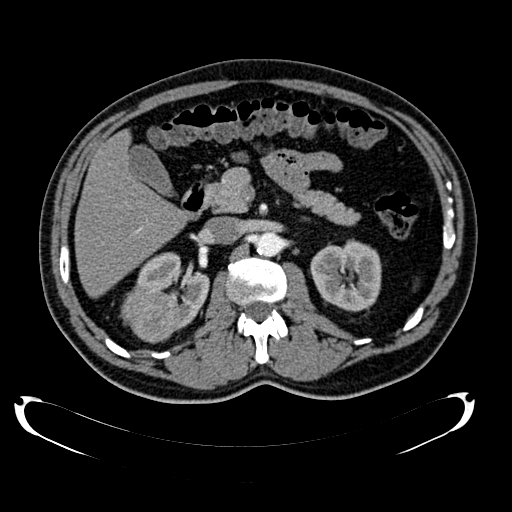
Picture 1: Contrast-enhanced CT (arterial phase), axial slice, soft-tissue window (W 350, L 50), mean of 3 thin slices.
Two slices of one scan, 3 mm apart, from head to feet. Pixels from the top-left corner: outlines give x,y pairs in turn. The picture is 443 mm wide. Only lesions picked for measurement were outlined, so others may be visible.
FINDINGS: The picture shows a right renal mass, 5.2 × 4.3 cm, mean 70 HU; outline (134,288,156,290,175,302,178,310,178,322,167,338,148,341,132,330,123,308,123,299,130,290).
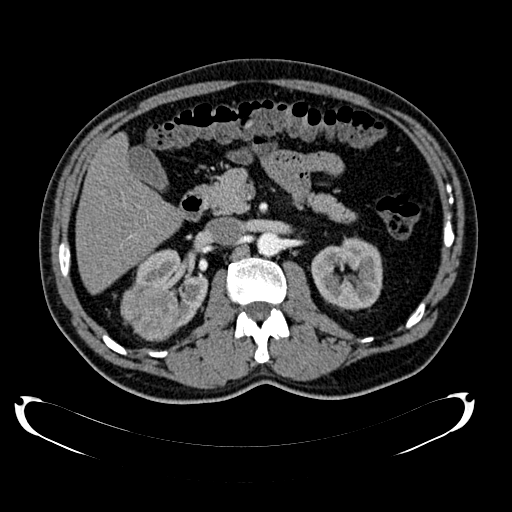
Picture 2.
FINDINGS: Right renal mass: 5.5 cm in long axis, averaging 70 HU; outline (134,286,150,286,170,292,177,304,177,325,173,334,162,339,147,339,139,336,122,312,125,292).
IMPRESSION: The right renal mass proved to be renal cell carcinoma of the clear cell type.